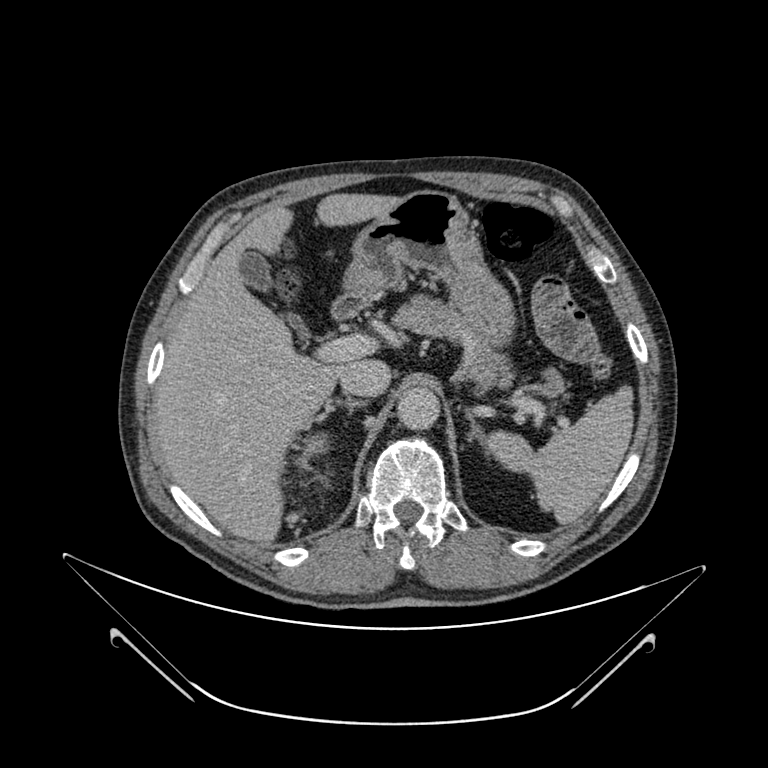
Picture 1: Contrast-enhanced CT (venous phase), axial slice, soft-tissue window.
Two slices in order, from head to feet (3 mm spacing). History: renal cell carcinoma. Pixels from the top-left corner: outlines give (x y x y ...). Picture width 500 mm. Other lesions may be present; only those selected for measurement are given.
FINDINGS: The picture shows the edge of the outlined region in the right kidney, 29 × 13 mm; outline (319 432 327 432 329 434 330 441 329 448 324 451 313 455 311 458 308 466 304 467 299 467 297 462 297 456 303 451 307 440 314 434).
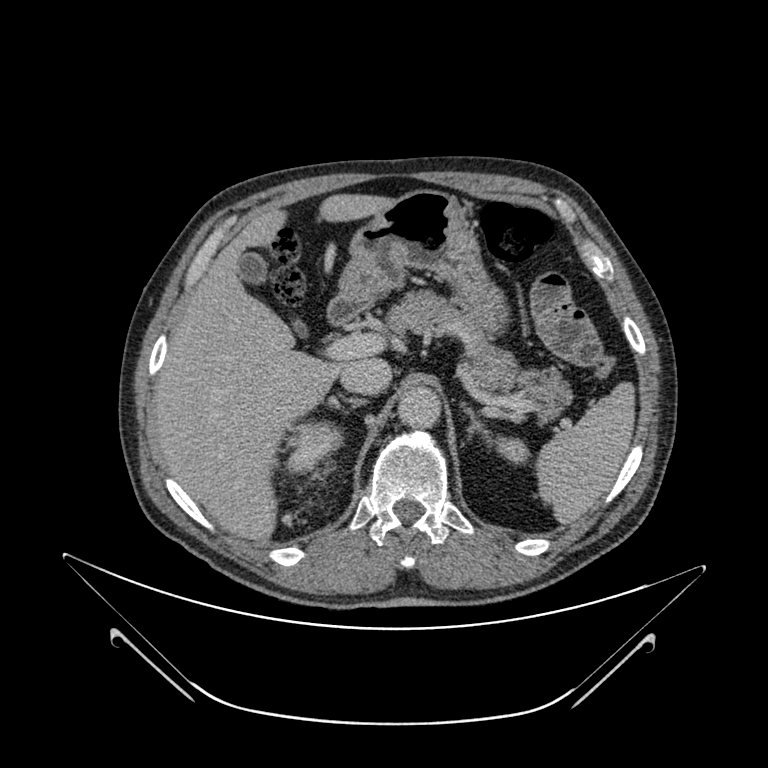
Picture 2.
FINDINGS: Outer part of the outlined region in the right kidney: 45 × 28 mm; outline (310 421 335 424 343 429 345 440 342 447 323 459 315 469 300 474 288 471 287 463 296 453 296 431 299 425).